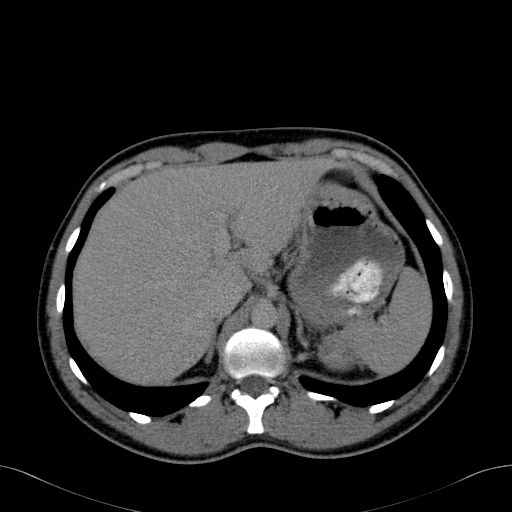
Picture 1: Delayed-phase CT, axial slice, soft-tissue window.
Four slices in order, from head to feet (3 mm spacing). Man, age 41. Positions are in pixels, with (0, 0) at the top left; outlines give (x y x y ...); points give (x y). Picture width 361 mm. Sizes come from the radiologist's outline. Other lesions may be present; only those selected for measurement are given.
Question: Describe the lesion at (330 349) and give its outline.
Answer: Outer part of the mass in the left kidney, 30 × 26 mm; outline (332 333 341 333 347 335 358 355 358 361 353 366 342 370 335 370 327 367 321 360 319 355 319 345 324 336).
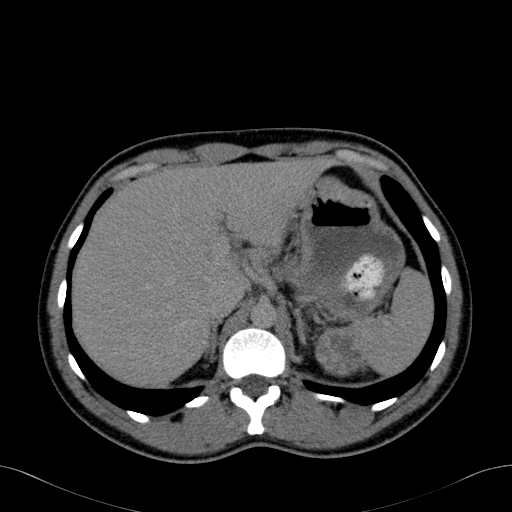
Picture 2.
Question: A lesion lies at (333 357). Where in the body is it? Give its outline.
Answer: Outer part of the mass in the left kidney, 38 mm in long axis; outline (344 327 352 330 365 358 361 368 347 375 336 376 327 372 319 365 315 356 315 348 318 338 326 329).
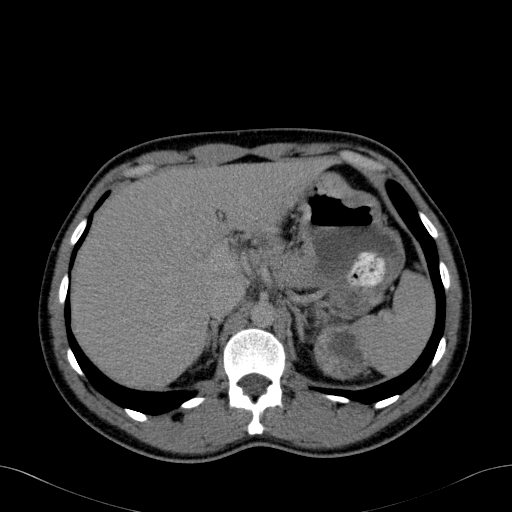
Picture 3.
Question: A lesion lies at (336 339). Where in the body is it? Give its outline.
Answer: Edge of the mass in the left kidney, 55 × 36 mm; outline (321 309 326 311 333 323 348 324 356 330 367 356 366 366 361 372 351 377 336 378 327 375 321 369 314 353 315 343 321 330 315 319 315 310).
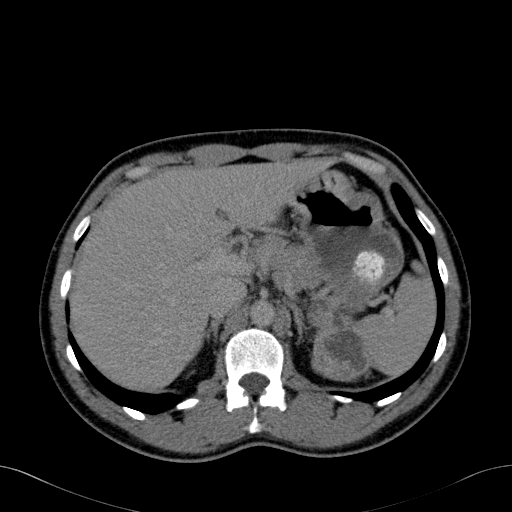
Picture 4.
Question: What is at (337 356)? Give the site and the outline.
Answer: Mass in the left kidney, 64 × 44 mm; outline (320 302 347 314 357 323 369 354 369 367 363 375 353 380 341 381 322 376 312 370 310 359 316 330 306 316 310 303).